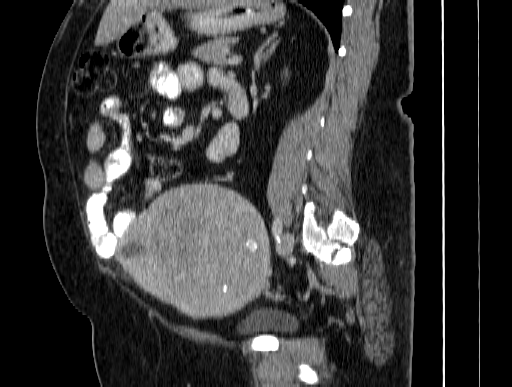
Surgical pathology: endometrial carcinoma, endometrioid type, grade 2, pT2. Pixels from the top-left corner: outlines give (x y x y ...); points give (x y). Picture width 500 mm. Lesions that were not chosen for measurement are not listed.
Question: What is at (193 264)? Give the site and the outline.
Answer: Uterus (wall and tumor together), 154 × 135 mm, about 70 HU; outline (212 181 230 188 259 212 266 230 271 271 267 277 267 290 258 292 257 297 220 318 194 318 159 300 130 275 115 256 122 236 140 213 160 194 180 184).
Contrast-enhanced CT, sagittal reformat, soft-tissue window (W 350, L 50).